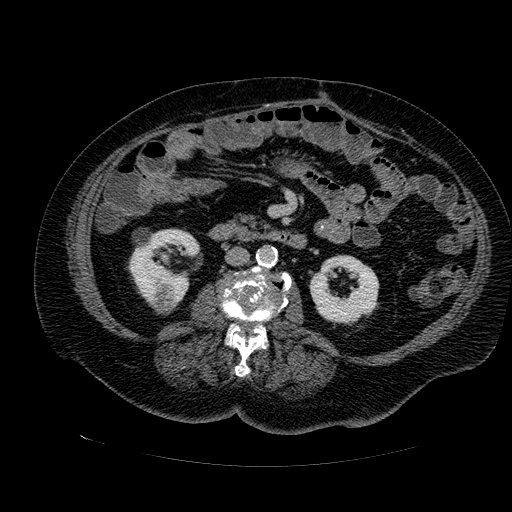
Axial slice of a contrast-enhanced CT, soft-tissue window (W 400, L 90), mean of 5 thin slices.
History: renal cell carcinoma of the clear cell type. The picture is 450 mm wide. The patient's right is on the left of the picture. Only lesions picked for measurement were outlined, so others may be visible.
- Mass in the right kidney: 27 mm in long axis, mean 85 HU